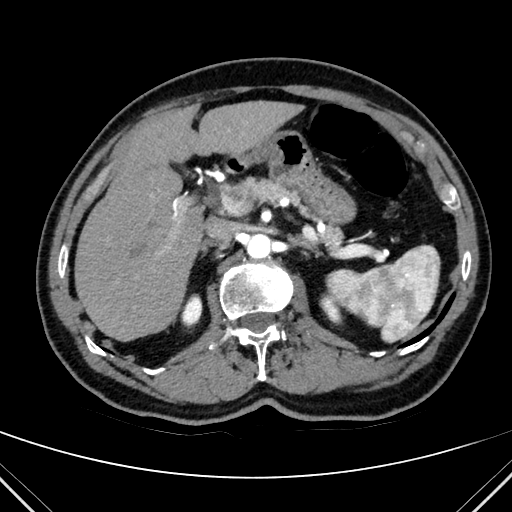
Contrast-enhanced CT (arterial phase), axial slice, soft-tissue window (W 350, L 50).
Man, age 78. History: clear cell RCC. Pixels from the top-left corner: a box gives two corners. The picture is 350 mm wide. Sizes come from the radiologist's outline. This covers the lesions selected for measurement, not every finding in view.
The picture shows a lesion in the left adrenal gland, 7 × 6 mm; box x1=295 y1=233 x2=304 y2=241.